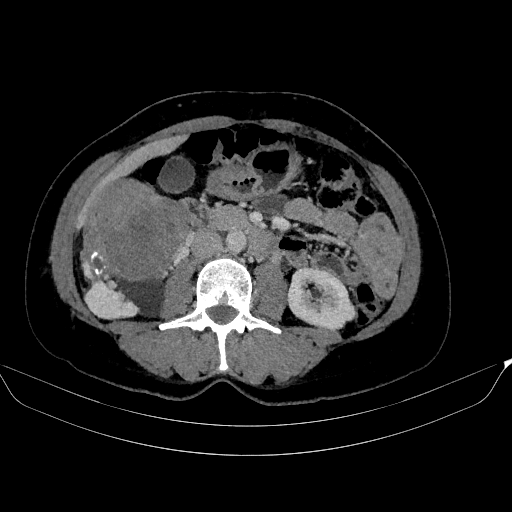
Contrast-enhanced CT (venous phase), axial slice, soft-tissue window (W 300, L 70).
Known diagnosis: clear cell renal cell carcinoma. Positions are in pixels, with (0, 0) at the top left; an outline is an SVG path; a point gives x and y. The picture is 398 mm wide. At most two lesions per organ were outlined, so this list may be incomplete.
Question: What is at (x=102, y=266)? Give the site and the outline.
Answer: Outer part of the right renal lesion, 2.6 × 1.4 cm; outline M95 251L101 255L110 270V278L100 277L90 271L85 261L87 252Z.
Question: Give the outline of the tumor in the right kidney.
Answer: Outline M123 178L137 180L183 206L187 214L188 230L180 250L156 275L141 279L125 278L116 274L103 256L83 239V225L89 205L97 191L111 181Z, 8.4 × 8.0 cm, mean 50 HU.